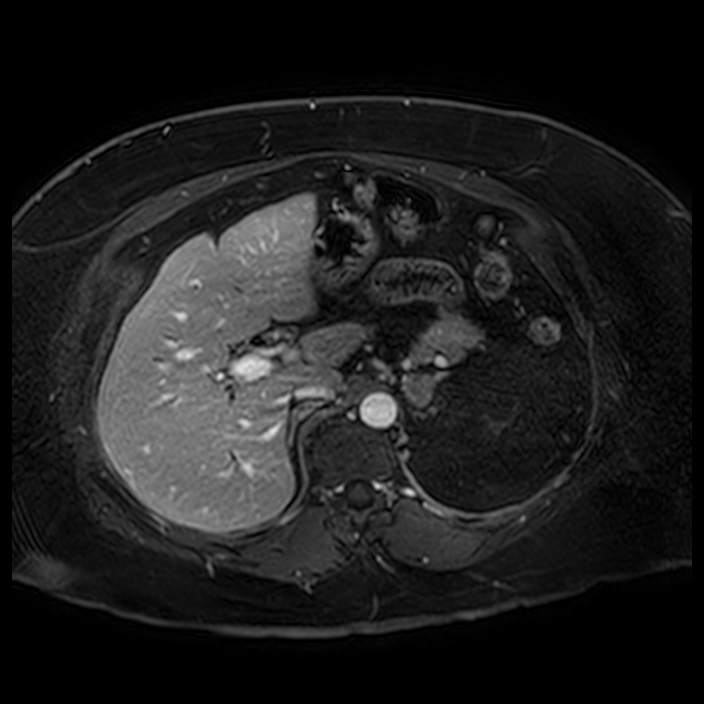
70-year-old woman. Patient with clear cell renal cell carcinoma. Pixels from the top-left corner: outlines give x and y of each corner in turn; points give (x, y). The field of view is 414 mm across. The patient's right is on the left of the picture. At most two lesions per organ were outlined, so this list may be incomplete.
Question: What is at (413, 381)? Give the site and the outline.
Answer: Lesion in the left adrenal gland, 2.1 cm in long axis; <outline>420 371 428 372 433 376 435 382 435 392 430 402 422 405 415 405 408 400 404 389 404 383 409 374</outline>.
Post-contrast fat-suppressed T1-weighted MRI, axial slice.